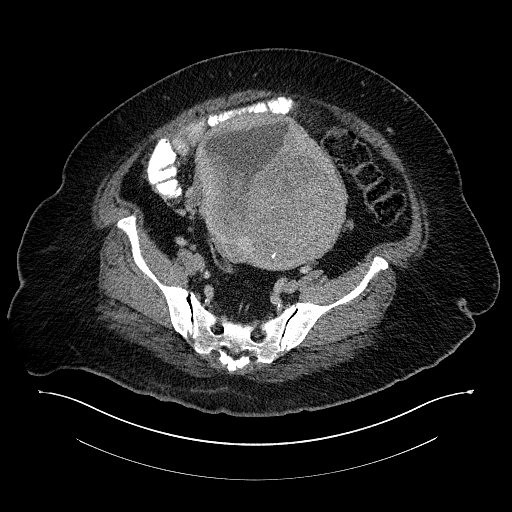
Picture 1: Contrast-enhanced CT, axial slice, soft-tissue window.
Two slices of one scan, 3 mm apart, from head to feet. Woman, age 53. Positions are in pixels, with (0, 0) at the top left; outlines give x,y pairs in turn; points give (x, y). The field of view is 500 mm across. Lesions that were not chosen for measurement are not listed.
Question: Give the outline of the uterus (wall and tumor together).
Answer: Outline (265,114,284,116,298,124,328,157,343,181,346,199,342,225,330,246,321,255,293,267,270,269,236,260,222,250,204,218,198,173,200,141,206,132,216,126,244,116), 164 × 138 mm.
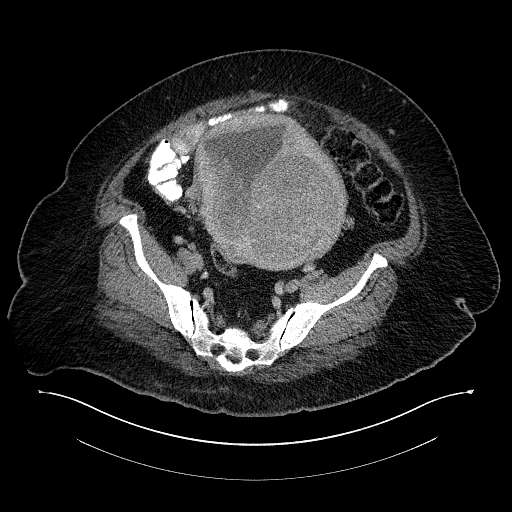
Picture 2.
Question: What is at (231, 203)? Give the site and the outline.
Answer: Uterus (wall and tumor together), 165 × 138 mm; outline (260,114,289,117,303,128,341,175,346,191,345,218,332,244,321,255,293,267,272,270,231,258,212,236,202,212,198,173,199,145,209,129,231,119).
The tumor in the uterus proved to be endometrioid adenocarcinoma of the endometrium.